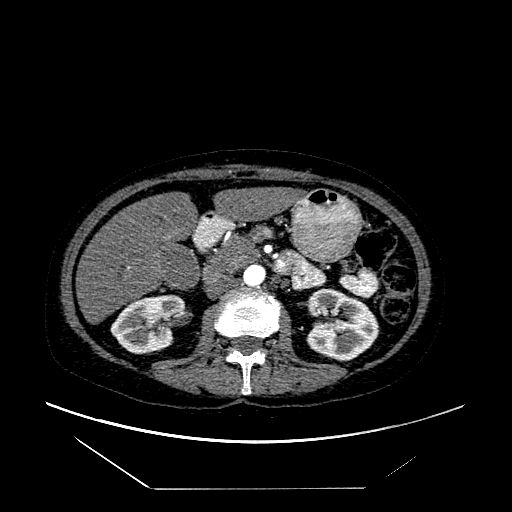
Picture 1: Axial slice of a contrast-enhanced CT (arterial phase), soft-tissue window (W 300, L 70).
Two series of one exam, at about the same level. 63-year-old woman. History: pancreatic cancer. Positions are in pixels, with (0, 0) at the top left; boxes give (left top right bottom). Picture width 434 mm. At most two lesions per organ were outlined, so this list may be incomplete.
A pancreatic mass is seen (42 × 31 mm, averaging 60 HU); box (212 235 260 271).
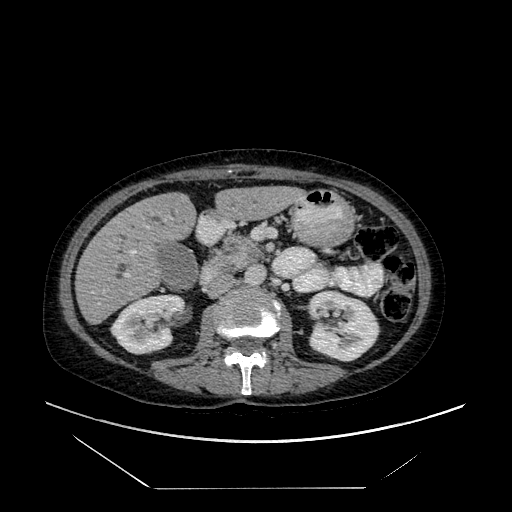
Picture 2: Contrast-enhanced CT (venous phase), axial slice, soft-tissue window (W 360, L 60).
A pancreatic mass is seen (37 mm in long axis, averaging 75 HU); box (216 236 258 269).
The pancreatic mass measures 60 HU on picture 1 (arterial phase) and 75 HU on picture 2 (venous phase).